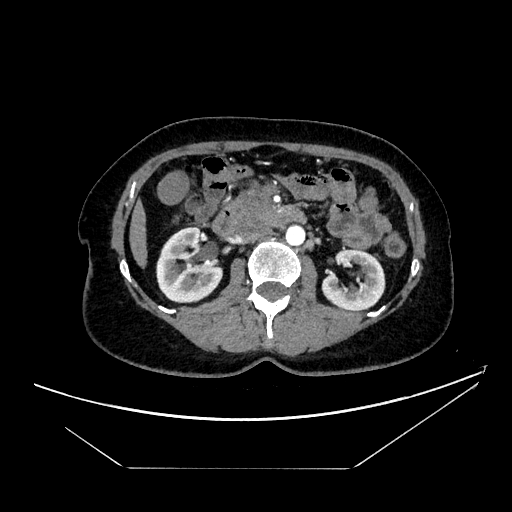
Picture 1: Arterial-phase CT, axial slice, soft-tissue window (W 350, L 50).
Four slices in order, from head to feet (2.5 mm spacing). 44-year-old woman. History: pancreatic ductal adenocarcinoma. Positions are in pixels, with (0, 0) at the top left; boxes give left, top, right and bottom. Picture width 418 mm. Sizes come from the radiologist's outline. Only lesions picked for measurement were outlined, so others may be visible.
FINDINGS: A tumor in the head of the pancreas is seen (2.6 × 1.7 cm, about 45 HU); <box>235 187 265 209</box>.
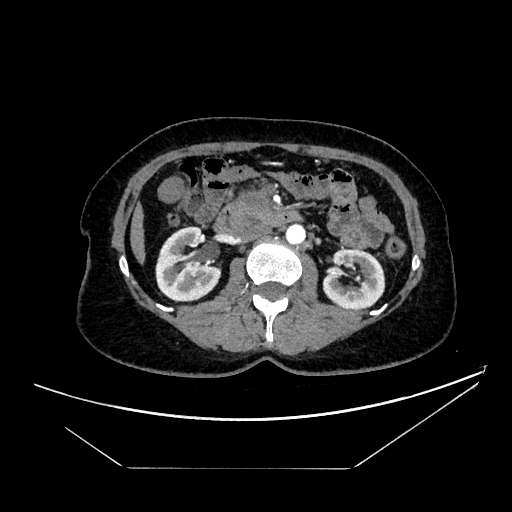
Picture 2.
FINDINGS: The picture shows the edge of the tumor in the head of the pancreas, 2.4 × 1.4 cm; <box>238 191 266 208</box>.
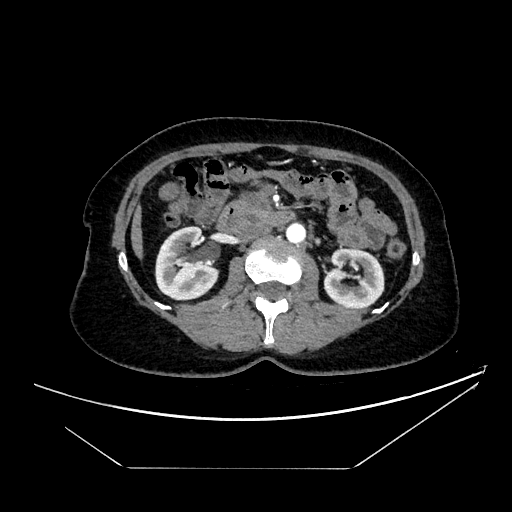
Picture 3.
FINDINGS: Outer part of the tumor in the head of the pancreas: 2.2 cm in long axis; <box>242 191 267 207</box>.
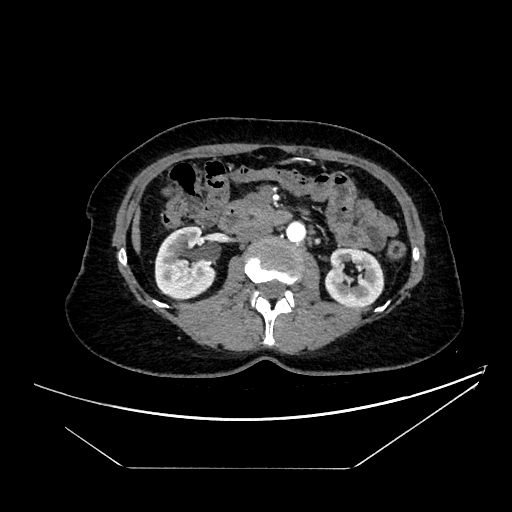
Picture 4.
FINDINGS: Outer part of the tumor in the head of the pancreas: 1.6 × 1.1 cm; <box>246 193 264 206</box>.